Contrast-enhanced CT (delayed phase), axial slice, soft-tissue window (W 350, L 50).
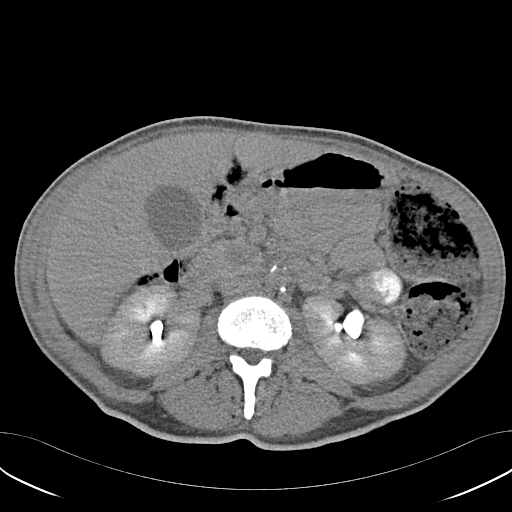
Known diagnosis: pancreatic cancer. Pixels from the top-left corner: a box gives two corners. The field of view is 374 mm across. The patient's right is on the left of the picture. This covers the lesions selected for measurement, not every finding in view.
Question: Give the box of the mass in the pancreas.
Answer: Box x1=223 y1=244 x2=251 y2=270, 24 mm in long axis.